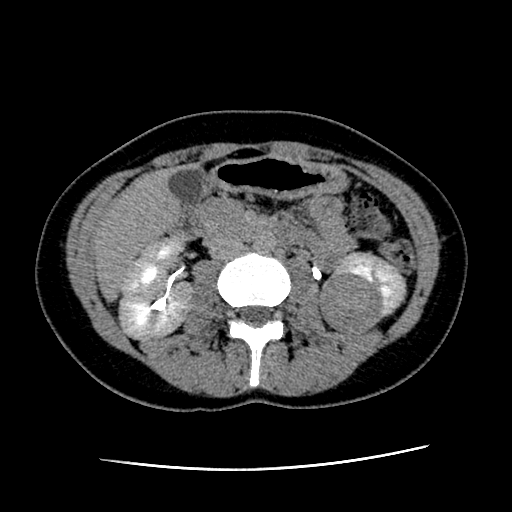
Picture 1: Contrast-enhanced CT (delayed phase), axial slice, soft-tissue window.
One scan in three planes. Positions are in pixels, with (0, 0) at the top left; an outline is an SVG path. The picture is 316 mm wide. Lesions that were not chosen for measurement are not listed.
[{"finding": "left renal mass", "details": "41 mm in long axis", "outline": "M344 271L358 272L374 280L381 288L382 313L366 331L348 334L333 329L325 321L319 306V295L322 284L331 275Z"}]
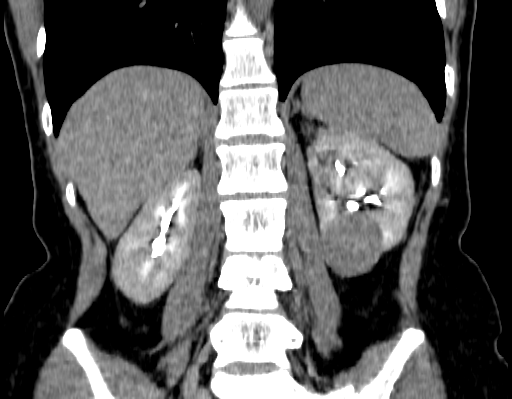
Picture 2: Coronal reformat of a delayed-phase CT, soft-tissue window (W 300, L 70).
[{"finding": "left renal mass", "details": "43 × 38 mm", "outline": "M338 211H357L371 215L379 225L383 237L381 252L374 264L367 272L358 276H341L328 266L321 250L319 239L325 225Z"}]
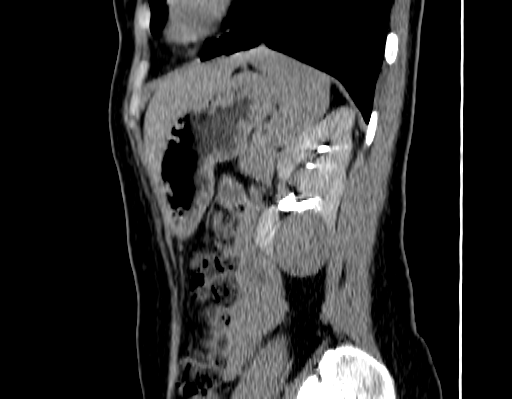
Picture 3: Contrast-enhanced CT (delayed phase), sagittal reformat, soft-tissue window.
[{"finding": "left renal mass", "details": "43 mm in long axis", "outline": "M298 211H314L322 215L334 239L322 266L310 276H290L280 268L272 255L271 240L287 215Z"}]
Whole left renal mass: 41 × 39 × 41 mm (long axis, short axis, height); volume about 32 mL. Pathologic stage pT1b, which fits its size.
Pathology of the left renal mass: renal cell carcinoma of the clear cell type.